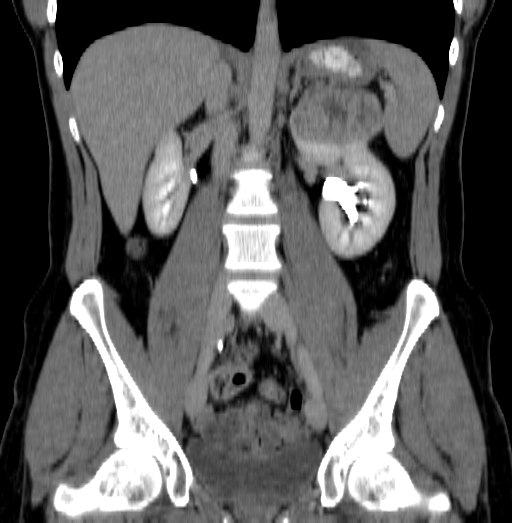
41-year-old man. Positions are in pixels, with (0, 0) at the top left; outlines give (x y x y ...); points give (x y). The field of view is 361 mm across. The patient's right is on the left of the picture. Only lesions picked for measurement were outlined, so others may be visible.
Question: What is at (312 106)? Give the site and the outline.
Answer: Left renal mass, 66 × 48 mm; outline (322 81 328 85 362 89 374 94 383 111 383 121 371 139 345 148 327 148 320 144 305 144 297 139 291 127 292 111 307 86).
Delayed-phase CT, coronal reformat, soft-tissue window.